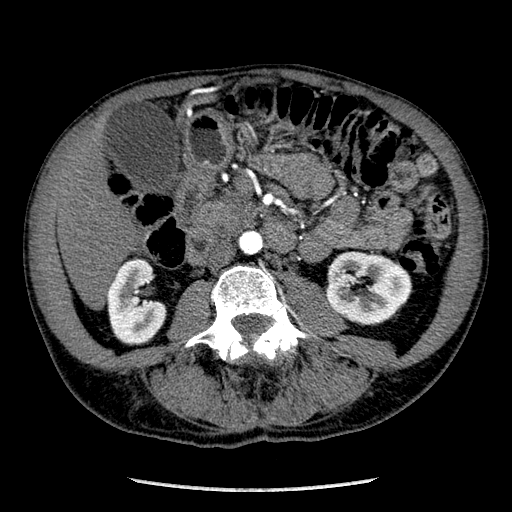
Picture 1: Contrast-enhanced CT (arterial phase), axial slice, soft-tissue window (W 300, L 70). 360 mm wide.
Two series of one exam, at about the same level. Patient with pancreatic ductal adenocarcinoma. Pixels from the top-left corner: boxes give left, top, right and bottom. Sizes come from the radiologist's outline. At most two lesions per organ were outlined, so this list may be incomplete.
Selected for measurement:
- Tumor in the head of the pancreas: 44 mm in long axis, about 60 HU; <box>197 197 259 237</box>
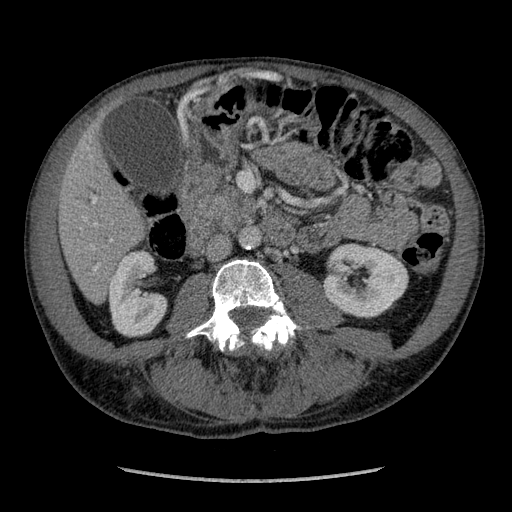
Picture 2: Axial slice of a venous-phase CT, soft-tissue window (W 450, L 110). 365 mm wide.
- Tumor in the head of the pancreas: 42 × 30 mm, about 90 HU; <box>200 186 257 229</box>
The tumor in the head of the pancreas measures 60 HU on picture 1 (arterial phase) and 90 HU on picture 2 (venous phase).